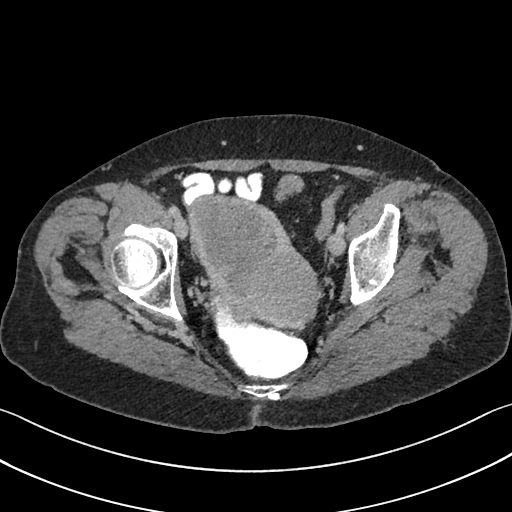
Picture 1: Axial slice of a contrast-enhanced CT (venous phase), soft-tissue window (W 400, L 40).
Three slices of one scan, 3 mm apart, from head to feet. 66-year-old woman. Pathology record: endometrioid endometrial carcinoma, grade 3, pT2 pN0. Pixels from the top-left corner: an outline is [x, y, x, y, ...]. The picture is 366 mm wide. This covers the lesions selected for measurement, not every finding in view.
- Uterus with the tumor inside it: 118 × 64 mm, about 70 HU; outline [211, 195, 238, 198, 256, 203, 275, 215, 293, 247, 310, 266, 316, 279, 317, 307, 312, 318, 302, 328, 287, 328, 249, 316, 221, 294, 206, 273, 193, 238, 190, 211, 198, 198]
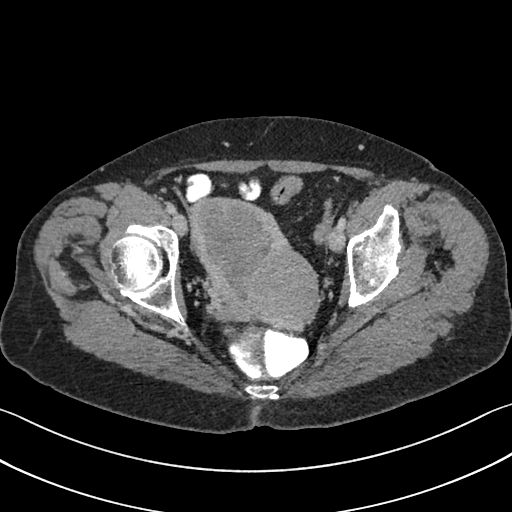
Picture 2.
- Uterus with the tumor inside it: 118 mm in long axis, averaging 65 HU; outline [204, 198, 228, 198, 254, 205, 271, 214, 292, 248, 316, 275, 318, 304, 309, 323, 299, 329, 273, 326, 247, 317, 221, 294, 207, 274, 194, 244, 190, 211, 194, 203]
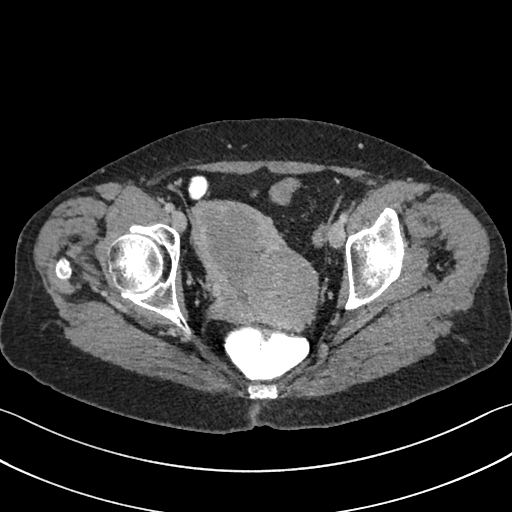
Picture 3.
- Uterus with the tumor inside it: 116 × 63 mm, about 65 HU; outline [206, 201, 230, 201, 253, 208, 271, 219, 279, 235, 309, 263, 317, 277, 317, 306, 308, 325, 297, 330, 273, 327, 249, 320, 228, 307, 214, 289, 196, 249, 191, 215, 197, 205]